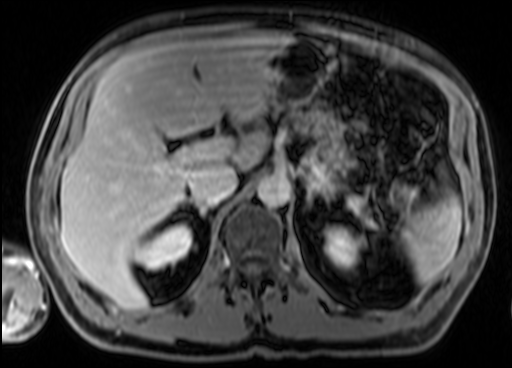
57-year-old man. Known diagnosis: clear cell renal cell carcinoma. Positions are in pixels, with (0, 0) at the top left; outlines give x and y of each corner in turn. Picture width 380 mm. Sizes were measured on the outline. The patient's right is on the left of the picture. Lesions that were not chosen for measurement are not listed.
FINDINGS: Edge of the left renal mass: 24 × 19 mm; <outline>395 183 413 183 417 185 419 189 419 203 394 202 391 198 391 190</outline>.
Post-contrast fat-suppressed T1-weighted MRI, axial slice.